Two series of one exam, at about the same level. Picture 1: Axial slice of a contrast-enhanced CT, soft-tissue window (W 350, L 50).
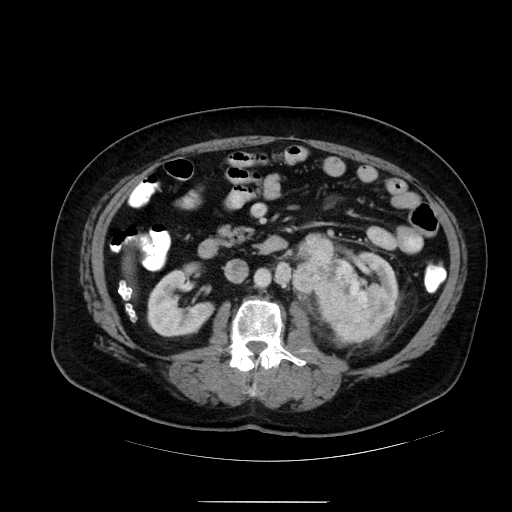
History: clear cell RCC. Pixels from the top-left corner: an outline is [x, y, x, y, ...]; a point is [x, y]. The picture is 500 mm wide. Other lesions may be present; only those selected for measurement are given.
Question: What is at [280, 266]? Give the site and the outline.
Answer: Para-aortic lymph node, 22 × 16 mm, about 115 HU; outline [280, 262, 286, 262, 290, 266, 291, 272, 289, 280, 284, 283, 278, 283, 274, 280, 277, 265].
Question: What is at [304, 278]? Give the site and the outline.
Answer: Venous tumor thrombus, 59 × 38 mm, about 105 HU; outline [309, 234, 320, 234, 332, 240, 334, 249, 324, 272, 308, 293, 293, 286, 292, 270, 311, 258, 296, 254, 294, 248].
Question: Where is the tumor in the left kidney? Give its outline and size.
Answer: Outline [336, 261, 348, 262, 358, 276, 385, 289, 394, 305, 392, 314, 379, 332, 350, 344, 342, 344, 336, 339, 320, 314, 319, 300, 313, 290, 327, 267], 83 mm in long axis, about 110 HU.
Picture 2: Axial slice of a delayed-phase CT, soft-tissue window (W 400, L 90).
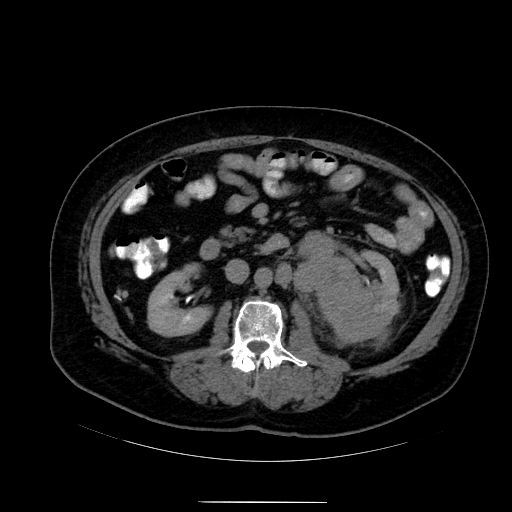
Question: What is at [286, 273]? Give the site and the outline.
Answer: Para-aortic lymph node, 23 × 16 mm, averaging 65 HU; outline [284, 262, 289, 264, 291, 268, 291, 277, 287, 283, 279, 284, 275, 282, 275, 272, 279, 264].
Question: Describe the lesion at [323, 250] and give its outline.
Answer: Venous tumor thrombus, 62 mm in long axis, about 65 HU; outline [315, 230, 332, 239, 333, 252, 314, 285, 309, 290, 300, 291, 296, 288, 294, 275, 304, 260, 298, 256, 297, 248, 306, 232].
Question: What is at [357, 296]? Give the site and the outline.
Answer: Tumor in the left kidney, 100 mm in long axis, averaging 65 HU; outline [336, 255, 342, 255, 351, 261, 359, 275, 366, 280, 376, 280, 385, 284, 399, 302, 399, 310, 389, 321, 389, 337, 382, 346, 376, 346, 371, 339, 342, 346, 335, 343, 334, 333, 321, 314, 317, 281].
Mean attenuation of the tumor in the left kidney: 110 HU on picture 1 and 65 HU on picture 2 (delayed phase).